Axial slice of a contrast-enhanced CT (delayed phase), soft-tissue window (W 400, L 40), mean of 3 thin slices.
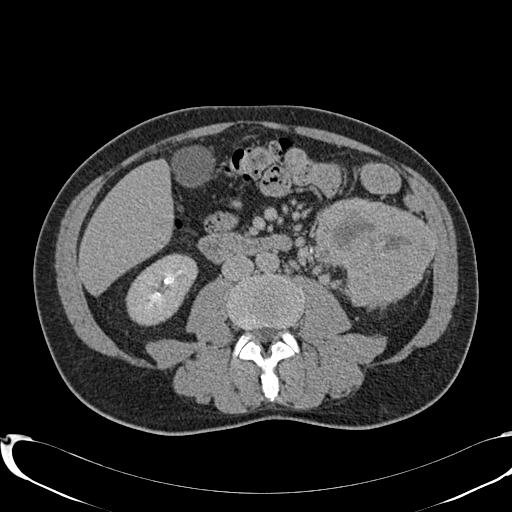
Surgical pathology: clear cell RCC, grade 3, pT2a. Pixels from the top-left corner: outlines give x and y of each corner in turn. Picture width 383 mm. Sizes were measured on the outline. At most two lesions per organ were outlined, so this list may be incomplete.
FINDINGS: The outlined region in the left kidney is seen (89 mm in long axis); <outline>351 199 373 201 398 209 423 223 432 236 433 249 416 286 408 293 385 303 355 304 351 297 345 267 340 262 326 259 320 250 317 230 327 208</outline>.